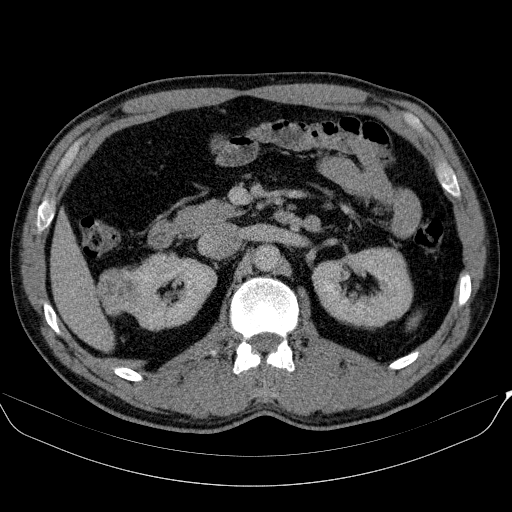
Picture 1: Contrast-enhanced CT, axial slice, soft-tissue window.
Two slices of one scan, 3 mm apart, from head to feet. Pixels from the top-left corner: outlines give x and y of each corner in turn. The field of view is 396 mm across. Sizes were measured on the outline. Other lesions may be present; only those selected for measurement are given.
Right renal mass: 39 mm in long axis; <outline>108 269 128 271 137 277 141 292 137 309 108 314 104 311 97 291 98 280 103 271</outline>.
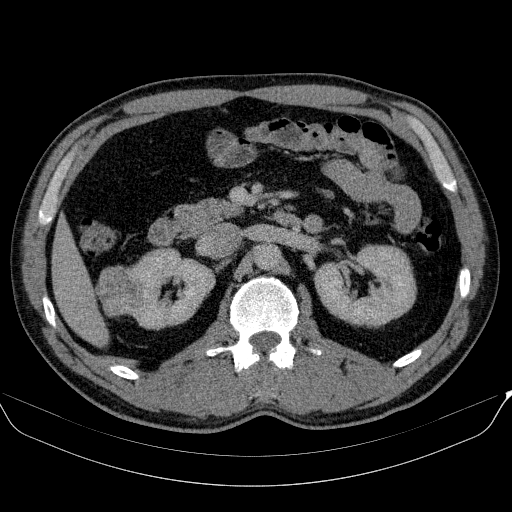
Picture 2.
The picture shows a right renal mass, 43 mm in long axis; <outline>112 266 125 268 142 281 146 295 141 311 111 316 104 313 96 292 100 274 104 268</outline>.
Pathology of the right renal mass: clear cell RCC.